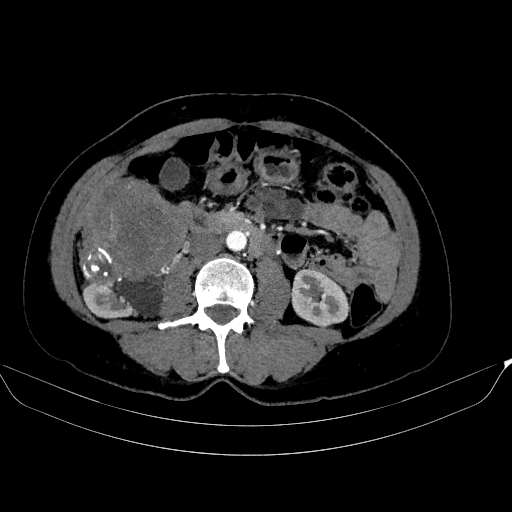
Picture 1: Axial slice of a contrast-enhanced CT (arterial phase), soft-tissue window (W 300, L 70).
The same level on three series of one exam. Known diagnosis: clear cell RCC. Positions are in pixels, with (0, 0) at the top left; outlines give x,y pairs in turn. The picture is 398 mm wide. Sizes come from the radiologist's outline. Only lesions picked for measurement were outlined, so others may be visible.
FINDINGS:
1. The picture shows a lesion in the right kidney, 35 × 26 mm, averaging 75 HU; outline (93,247,101,248,117,265,122,275,121,279,109,283,89,280,83,273,81,265,83,255).
2. The picture shows a right renal mass, 80 mm in long axis, about 40 HU; outline (122,178,135,178,146,182,181,211,185,222,185,235,171,261,154,273,137,279,126,277,105,249,88,240,84,230,87,213,95,197,109,184).
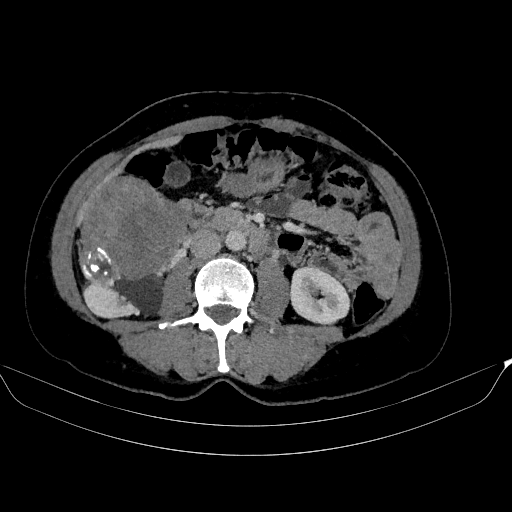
Picture 2: Contrast-enhanced CT (venous phase), axial slice, soft-tissue window (W 300, L 70).
FINDINGS:
1. The picture shows a lesion in the right kidney, 36 × 24 mm, averaging 85 HU; outline (90,248,97,248,103,250,119,272,118,280,112,282,103,282,87,276,82,271,79,263,80,254).
2. The picture shows a right renal mass, 82 mm in long axis, about 50 HU; outline (117,177,134,177,145,181,178,205,185,218,183,237,171,257,152,273,138,279,126,278,108,252,100,247,84,243,81,235,83,214,92,193,108,180).
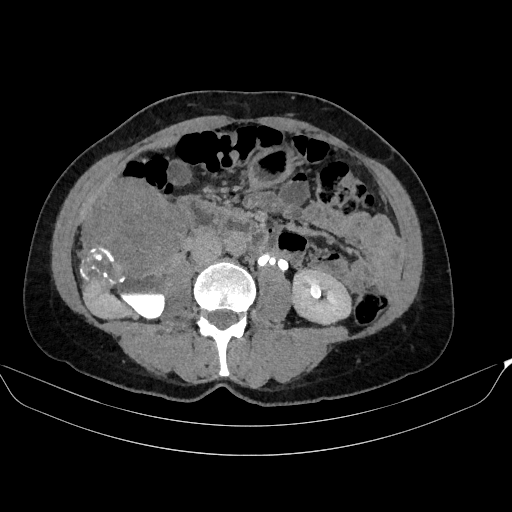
Picture 3: Delayed-phase CT, axial slice, soft-tissue window (W 350, L 50).
FINDINGS:
1. A lesion in the right kidney is seen (38 mm in long axis, about 75 HU); outline (93,247,103,248,121,268,124,276,124,280,119,284,107,288,100,287,87,282,82,277,80,271,81,261,84,253).
2. A right renal mass is seen (80 mm in long axis, averaging 45 HU); outline (122,178,137,179,152,186,184,214,187,225,182,243,171,258,143,278,133,278,127,275,107,250,88,235,85,227,86,212,94,196,110,182).
The right renal mass measures 40 HU on picture 1 (arterial phase), 50 HU on picture 2 (venous phase) and 45 HU on picture 3 (delayed phase).